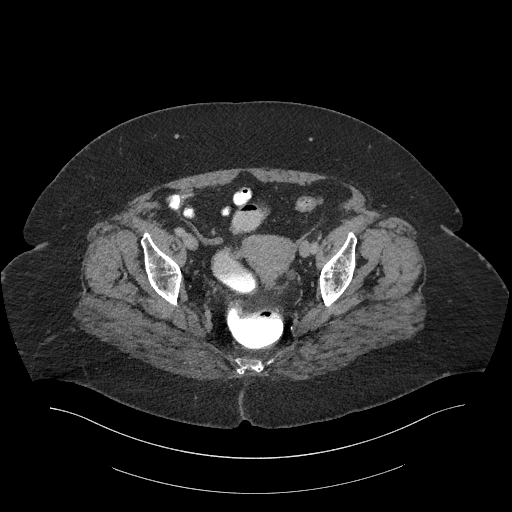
Picture 1: Venous-phase CT, axial slice, soft-tissue window.
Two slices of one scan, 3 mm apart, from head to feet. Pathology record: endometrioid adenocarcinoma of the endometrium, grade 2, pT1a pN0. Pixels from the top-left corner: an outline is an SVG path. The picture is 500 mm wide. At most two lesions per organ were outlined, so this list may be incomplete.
- Uterus with the tumor inside it: 60 × 53 mm; outline M273 235L295 244V252L270 288L262 286L257 271L246 259L236 257L242 241L250 236Z
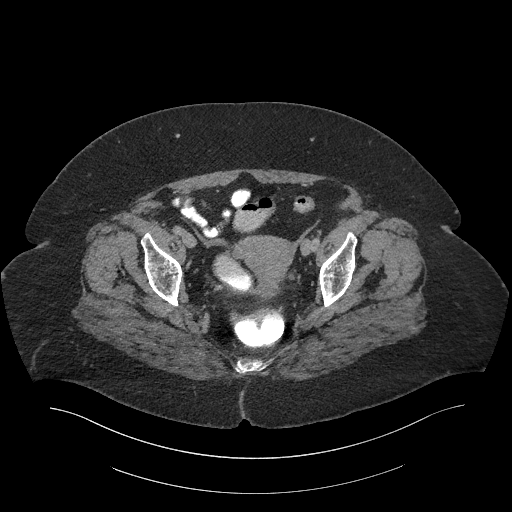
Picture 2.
- Uterus with the tumor inside it: 64 × 51 mm; outline M267 235L295 244V251L287 270L272 296L260 297L256 295L254 290L258 282L256 275L243 259L236 258L233 255L234 246L242 239Z